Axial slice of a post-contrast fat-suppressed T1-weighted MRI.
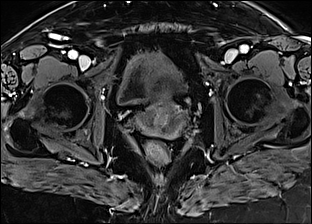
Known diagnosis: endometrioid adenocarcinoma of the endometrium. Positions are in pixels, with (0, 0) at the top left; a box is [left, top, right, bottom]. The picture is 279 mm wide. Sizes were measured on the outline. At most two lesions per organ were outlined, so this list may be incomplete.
- Outer part of the uterus: 3.7 cm in long axis; box [153, 89, 171, 129]